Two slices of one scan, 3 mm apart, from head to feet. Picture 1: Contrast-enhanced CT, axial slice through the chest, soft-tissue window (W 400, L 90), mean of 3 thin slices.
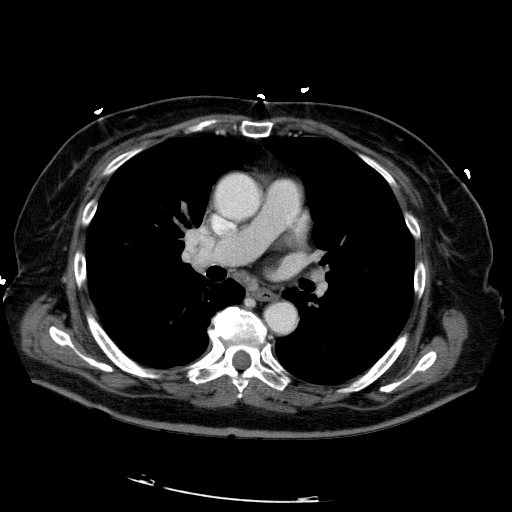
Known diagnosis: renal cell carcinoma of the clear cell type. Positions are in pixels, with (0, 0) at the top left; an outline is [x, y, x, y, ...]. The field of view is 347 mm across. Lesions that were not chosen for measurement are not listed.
- Mediastinal lymph node: 0.9 cm in short axis, mean 70 HU; outline [239, 270, 245, 271, 256, 279, 258, 286, 257, 290, 252, 291, 233, 278, 233, 272]
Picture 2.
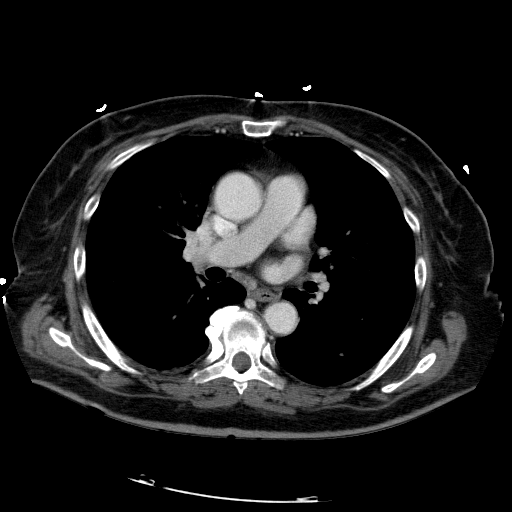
- Mediastinal lymph node: 0.8 cm in short axis, averaging 70 HU; outline [236, 271, 241, 271, 249, 274, 255, 280, 256, 288, 250, 290, 247, 289, 243, 284, 233, 277, 233, 273]